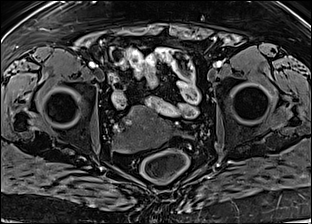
Picture 1: Axial slice of a post-contrast fat-suppressed T1-weighted MRI.
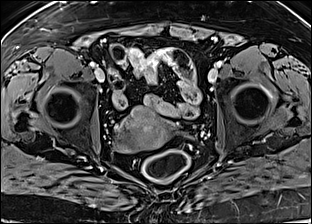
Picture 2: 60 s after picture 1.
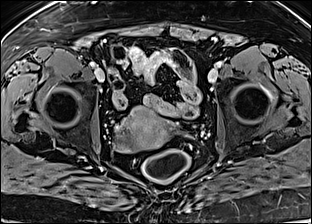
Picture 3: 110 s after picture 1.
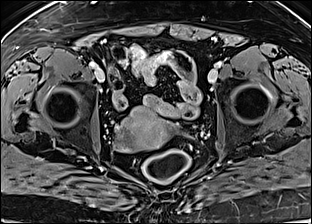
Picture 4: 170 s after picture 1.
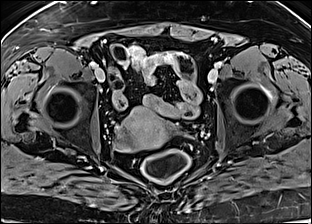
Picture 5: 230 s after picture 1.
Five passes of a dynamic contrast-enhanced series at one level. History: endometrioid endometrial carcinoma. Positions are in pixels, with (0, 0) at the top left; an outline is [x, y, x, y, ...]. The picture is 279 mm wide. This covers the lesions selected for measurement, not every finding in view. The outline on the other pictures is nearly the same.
The uterus is seen (42 × 29 mm); outline [139, 105, 146, 107, 159, 117, 166, 136, 161, 145, 155, 147, 143, 147, 137, 143, 130, 123, 130, 112, 134, 107].
Signal of the uterus, relative to picture 1: 1.7× on picture 2, 1.8× on picture 3, 1.9× on picture 4 and 2.0× on picture 5.